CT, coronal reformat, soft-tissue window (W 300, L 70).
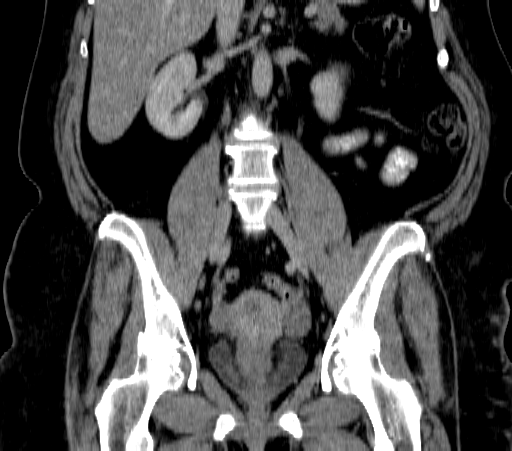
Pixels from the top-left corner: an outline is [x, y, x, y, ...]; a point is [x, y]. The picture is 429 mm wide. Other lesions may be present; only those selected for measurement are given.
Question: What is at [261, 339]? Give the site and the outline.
Answer: Region outlined for the tumor in the uterus, 4.9 × 2.1 cm, about 60 HU; outline [246, 301, 261, 301, 266, 305, 266, 310, 271, 316, 269, 320, 271, 332, 265, 341, 262, 356, 260, 357, 253, 356, 253, 352, 257, 348, 257, 333, 253, 326, 246, 321, 243, 305].
The tumor in the uterus proved to be endometrioid endometrial carcinoma.